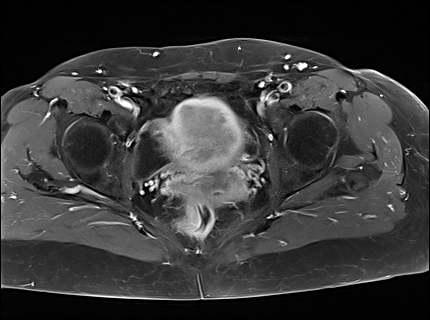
Picture 1: Axial slice of a post-contrast fat-suppressed T1-weighted MRI.
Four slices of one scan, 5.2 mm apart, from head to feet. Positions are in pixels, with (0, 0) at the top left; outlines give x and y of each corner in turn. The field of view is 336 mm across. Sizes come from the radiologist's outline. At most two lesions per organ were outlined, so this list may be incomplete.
- Tumor-bearing uterus: 6.0 × 5.7 cm; <outline>189 98 215 98 230 107 237 122 241 142 236 153 228 162 212 168 195 169 186 166 177 158 172 118 174 109 180 102</outline>
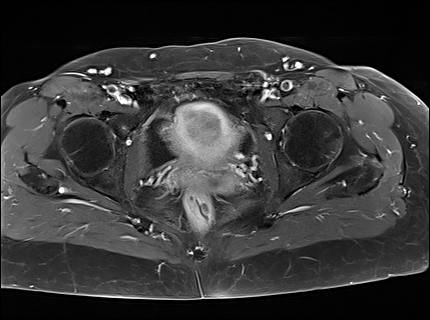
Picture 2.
- Tumor-bearing uterus: 5.1 × 4.1 cm; <outline>196 102 208 102 216 105 224 114 231 136 231 144 225 153 213 159 199 158 191 154 181 141 174 127 174 118 178 107</outline>
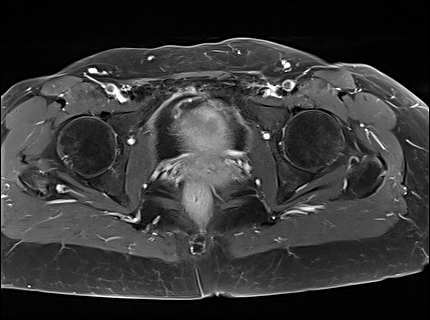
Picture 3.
- Edge of the uterus: 3.8 × 3.4 cm; <outline>197 106 211 106 223 114 227 125 227 135 223 144 206 149 198 148 184 138 181 124 190 109</outline>
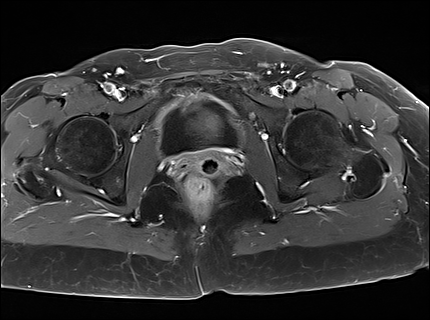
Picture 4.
- Edge of the uterus: 2.7 × 2.4 cm; <outline>207 107 210 107 215 109 222 121 222 126 220 132 215 137 210 138 197 135 189 128 189 120 199 111</outline>
Pathology of the tumor in the uterus: endometrioid adenocarcinoma of the endometrium.